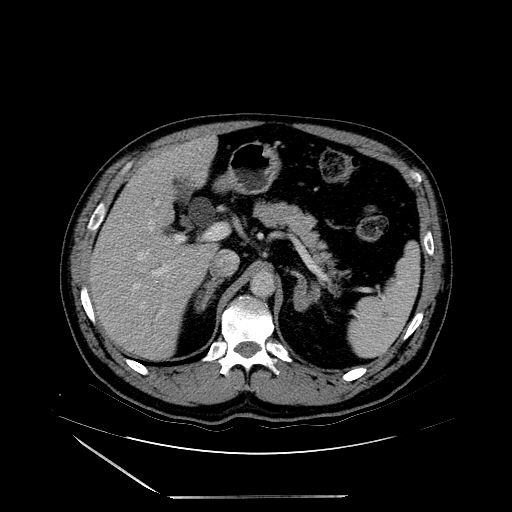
Axial slice of a contrast-enhanced CT, soft-tissue window (W 300, L 70).
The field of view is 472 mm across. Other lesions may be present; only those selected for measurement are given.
Mass in the left adrenal gland: 32 mm in long axis.